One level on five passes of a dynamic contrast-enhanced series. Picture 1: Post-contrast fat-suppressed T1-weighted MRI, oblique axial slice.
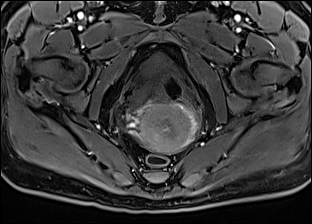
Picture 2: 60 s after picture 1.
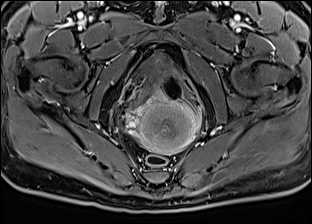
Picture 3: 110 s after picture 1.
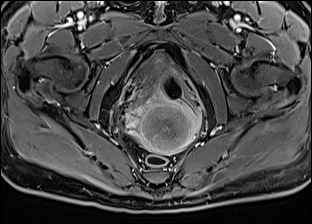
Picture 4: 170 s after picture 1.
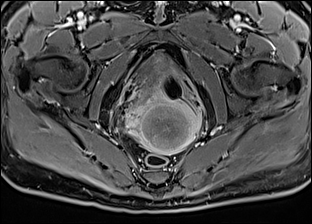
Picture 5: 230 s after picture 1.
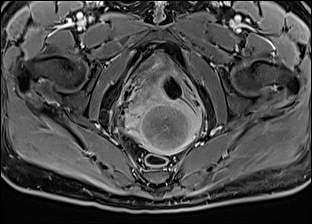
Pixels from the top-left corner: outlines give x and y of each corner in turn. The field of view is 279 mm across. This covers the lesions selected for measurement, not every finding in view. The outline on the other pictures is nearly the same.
FINDINGS: Uterus (wall and tumor together): 57 mm in long axis; <outline>160 101 171 101 185 106 194 112 198 128 191 142 182 150 172 154 161 154 143 143 138 136 135 122 139 111 147 105</outline>.
IMPRESSION: Tissue diagnosis of the tumor in the uterus: endometrioid adenocarcinoma of the endometrium.